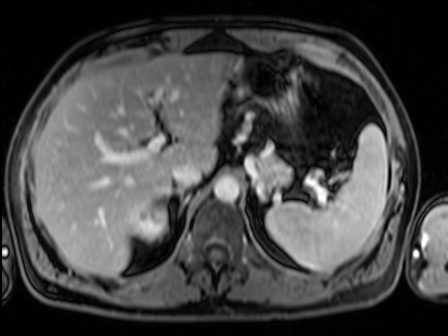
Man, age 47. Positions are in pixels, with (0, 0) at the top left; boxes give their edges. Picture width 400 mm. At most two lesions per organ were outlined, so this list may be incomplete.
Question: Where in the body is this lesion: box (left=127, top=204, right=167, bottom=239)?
Answer: Edge of the mass in the right kidney, 38 mm in long axis.
Post-contrast fat-suppressed T1-weighted MRI, axial slice.